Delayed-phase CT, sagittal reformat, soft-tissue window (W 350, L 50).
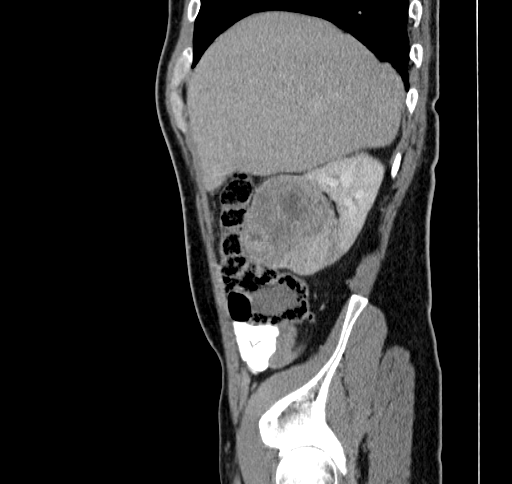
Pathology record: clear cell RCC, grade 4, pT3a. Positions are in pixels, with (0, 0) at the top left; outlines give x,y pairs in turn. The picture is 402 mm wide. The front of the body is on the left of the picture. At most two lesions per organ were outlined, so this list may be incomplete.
A tumor in the right kidney is seen (7.6 × 7.5 cm, mean 60 HU); outline (279,174,293,174,322,191,336,219,325,235,310,241,314,249,324,253,322,256,280,268,266,266,253,260,244,247,243,234,248,222,247,215,253,196,262,182). The picture shows the outer part of the outlined region in the right kidney, outline (322,237,328,238,330,244,326,249,320,250,312,246,311,241).